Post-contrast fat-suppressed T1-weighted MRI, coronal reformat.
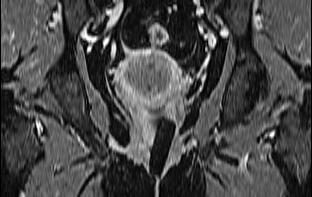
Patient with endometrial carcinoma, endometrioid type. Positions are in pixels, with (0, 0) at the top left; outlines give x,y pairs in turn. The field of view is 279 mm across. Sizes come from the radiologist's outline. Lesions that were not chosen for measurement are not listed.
FINDINGS: The uterus (wall and tumor together) is seen (72 × 60 mm); outline (136,49,162,49,187,72,186,77,192,81,184,85,188,93,186,97,174,103,176,115,129,114,129,110,122,104,117,95,119,92,114,90,115,88,112,82,118,63,124,59,125,56,133,53).